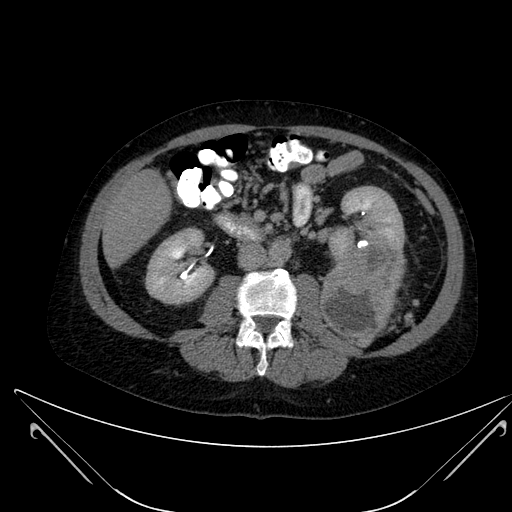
Picture 1: Contrast-enhanced CT (delayed phase), axial slice, soft-tissue window, mean of 3 thin slices.
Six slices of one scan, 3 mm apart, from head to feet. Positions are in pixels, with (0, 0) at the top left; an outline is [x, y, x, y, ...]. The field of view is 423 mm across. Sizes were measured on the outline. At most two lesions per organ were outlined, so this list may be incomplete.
FINDINGS: Left renal mass: 87 × 63 mm; outline [365, 237, 378, 237, 395, 244, 404, 259, 404, 270, 394, 305, 383, 328, 376, 334, 363, 338, 340, 334, 331, 329, 321, 311, 320, 297, 324, 280, 343, 254, 358, 240].
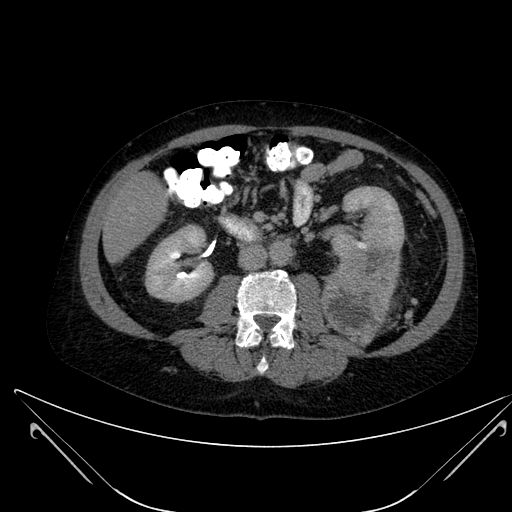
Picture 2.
FINDINGS: A left renal mass is seen (84 × 59 mm); outline [383, 243, 392, 246, 400, 258, 399, 270, 387, 314, 379, 329, 371, 334, 351, 335, 331, 326, 321, 305, 322, 292, 330, 274, 351, 249, 359, 245].
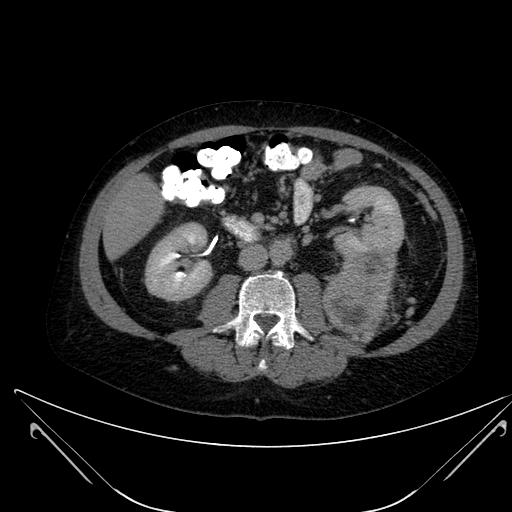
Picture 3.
FINDINGS: The picture shows a left renal mass, 79 × 54 mm; outline [384, 247, 392, 249, 396, 259, 386, 308, 378, 326, 369, 331, 351, 333, 331, 324, 323, 307, 323, 293, 329, 279, 339, 270, 345, 259, 351, 253, 363, 249].
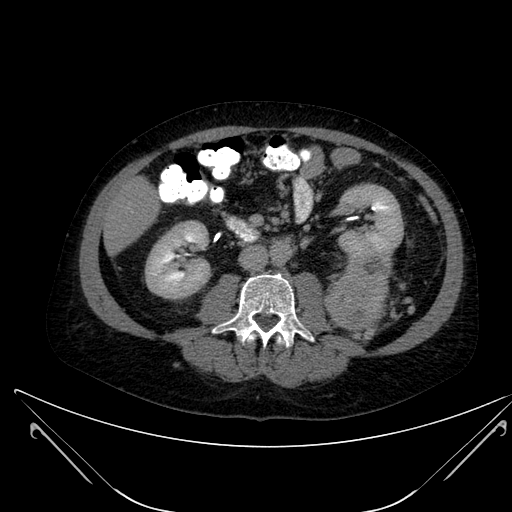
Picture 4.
FINDINGS: The picture shows a left renal mass, 72 mm in long axis; outline [383, 251, 390, 256, 391, 264, 381, 317, 373, 326, 349, 329, 331, 319, 325, 305, 329, 287, 342, 275, 354, 257, 365, 252].
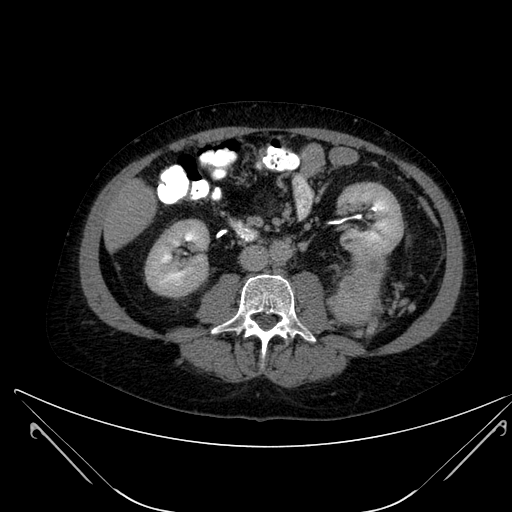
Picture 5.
FINDINGS: The picture shows the edge of the left renal mass, 64 × 38 mm; outline [368, 254, 382, 257, 386, 265, 377, 304, 370, 319, 364, 324, 355, 325, 344, 323, 336, 318, 329, 309, 328, 298, 354, 262].
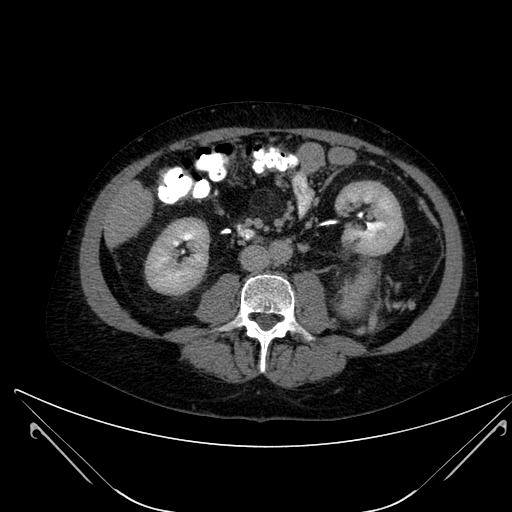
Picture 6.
FINDINGS: The edge of the left renal mass is seen (57 mm in long axis); outline [375, 258, 378, 262, 377, 274, 374, 287, 366, 299, 365, 311, 360, 316, 350, 319, 339, 317, 336, 314, 335, 305, 340, 299, 345, 286, 355, 276, 365, 260].
IMPRESSION: Pathology of the left renal mass: clear cell RCC.